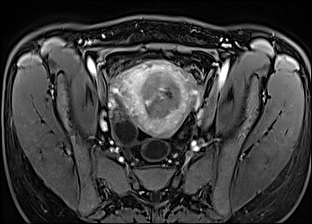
Picture 1: Oblique axial slice of a post-contrast fat-suppressed T1-weighted MRI.
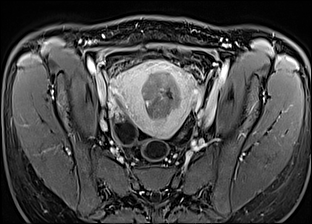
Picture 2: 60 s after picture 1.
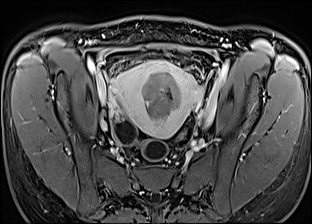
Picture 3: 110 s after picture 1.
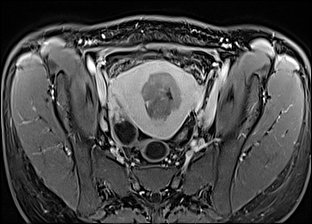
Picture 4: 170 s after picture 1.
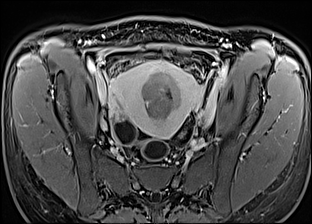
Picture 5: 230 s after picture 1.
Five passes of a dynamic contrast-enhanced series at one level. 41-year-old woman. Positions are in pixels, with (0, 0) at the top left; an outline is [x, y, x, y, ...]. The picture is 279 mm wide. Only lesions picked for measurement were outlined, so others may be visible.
FINDINGS:
1. Right iliac lymph node: 17 × 6 mm; outline [101, 113, 107, 124, 107, 130, 102, 130, 100, 126, 99, 117].
2. The picture shows the uterus (wall and tumor together), 77 × 68 mm; outline [168, 62, 193, 76, 198, 86, 198, 96, 171, 137, 156, 137, 140, 129, 120, 103, 113, 88, 119, 75, 142, 63].
3. Edge of the left iliac lymph node: 6 mm in short axis; outline [201, 109, 204, 113, 202, 123, 200, 125, 198, 124, 198, 113].
IMPRESSION: Pathology of the tumor in the uterus: endometrial carcinoma, endometrioid type.